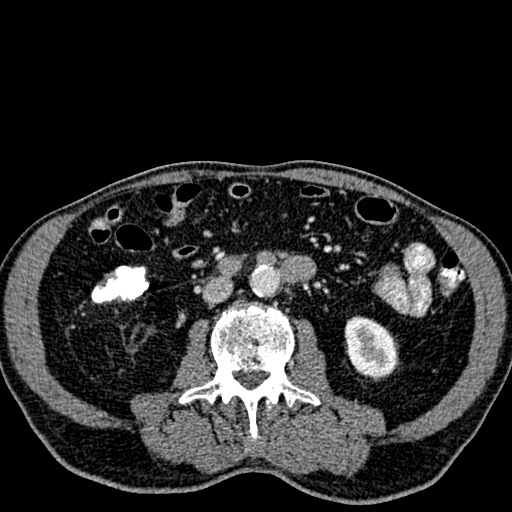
Picture 1: Venous-phase CT, axial slice, soft-tissue window.
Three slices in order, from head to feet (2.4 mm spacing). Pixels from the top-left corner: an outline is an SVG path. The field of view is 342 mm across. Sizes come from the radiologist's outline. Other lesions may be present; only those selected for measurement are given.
- Para-aortic lymph node: 18 mm in short axis; outline M302 255L309 257L315 262L316 268L314 274L311 277L300 281H287L281 272L282 264L285 259L291 256Z
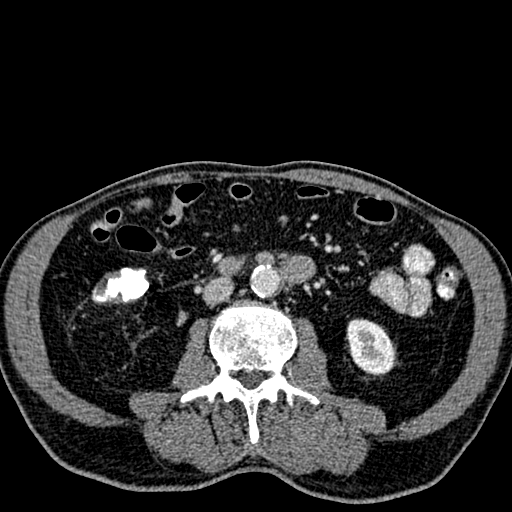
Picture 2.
- Para-aortic lymph node: 18 mm in short axis; outline M301 255L309 257L313 261L315 267L314 273L312 277L300 282L293 283L287 282L285 279L281 269L283 261L292 256Z
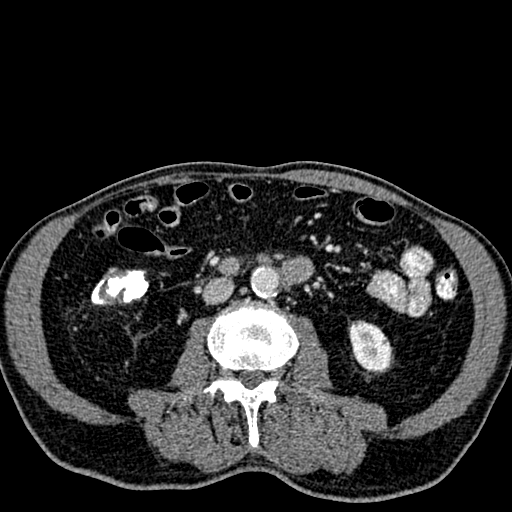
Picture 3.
- Para-aortic lymph node: 18 mm in short axis; outline M298 256H304L309 258L312 262L313 267L310 277L299 282H287L282 271L283 262L288 259Z